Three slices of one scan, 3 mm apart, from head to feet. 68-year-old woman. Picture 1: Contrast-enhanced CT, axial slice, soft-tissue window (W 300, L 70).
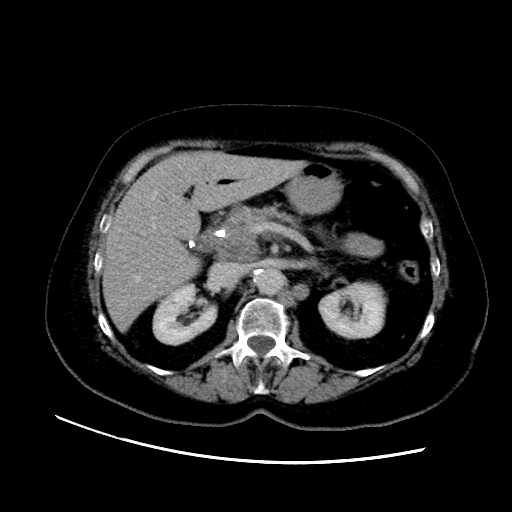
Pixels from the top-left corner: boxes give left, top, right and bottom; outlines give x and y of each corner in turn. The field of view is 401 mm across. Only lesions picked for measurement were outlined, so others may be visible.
- Outer part of the peripancreatic lymph node: 10 mm in short axis; <box>231 202 243 213</box>
- Pancreatic lesion: 27 × 20 mm, about 75 HU; <outline>238 217 246 219 252 223 254 228 255 234 254 238 247 242 231 241 226 236 223 224 231 218</outline>
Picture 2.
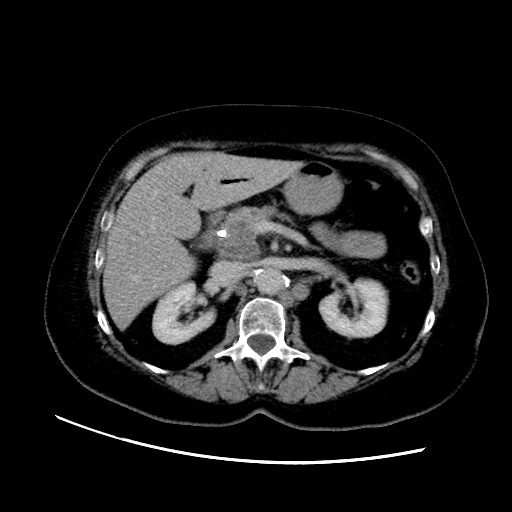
- Pancreatic lesion: 26 × 23 mm, mean 65 HU; <outline>233 217 242 217 249 219 253 223 255 229 255 237 254 239 251 242 245 244 236 244 230 242 227 238 227 234 225 229 225 224 227 221</outline>
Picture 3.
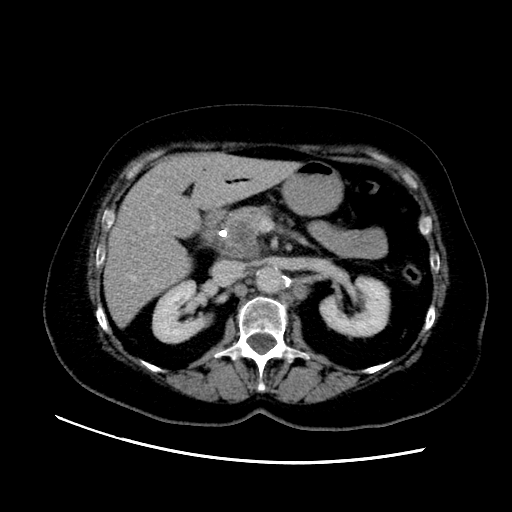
- Pancreatic lesion: 26 × 26 mm, about 60 HU; <outline>236 216 251 218 255 223 255 240 246 246 236 246 232 244 227 236 227 225 231 218</outline>